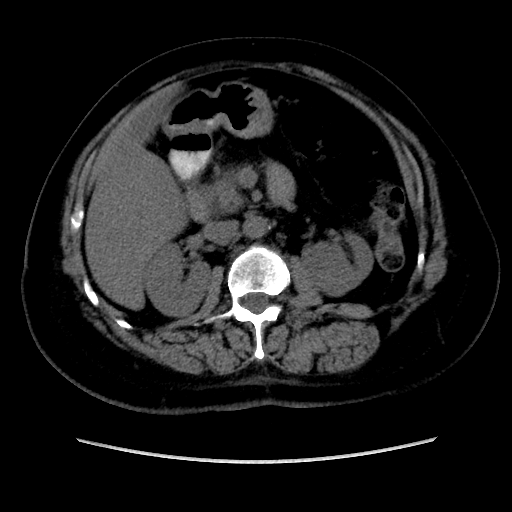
CT, axial slice, soft-tissue window (W 300, L 70).
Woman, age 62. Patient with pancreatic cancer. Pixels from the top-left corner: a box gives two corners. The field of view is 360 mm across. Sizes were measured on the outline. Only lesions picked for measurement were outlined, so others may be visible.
Selected for measurement:
- Mass in the pancreas: 1.4 × 1.2 cm, averaging 10 HU; box x1=220 y1=167 x2=238 y2=183